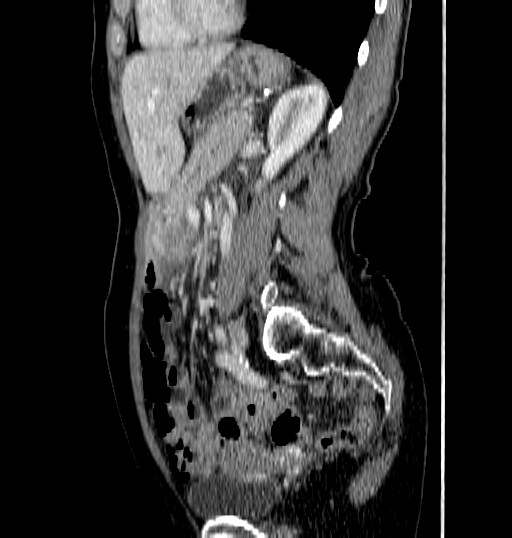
TECHNIQUE: Contrast-enhanced CT, sagittal reformat, soft-tissue window (W 300, L 70).
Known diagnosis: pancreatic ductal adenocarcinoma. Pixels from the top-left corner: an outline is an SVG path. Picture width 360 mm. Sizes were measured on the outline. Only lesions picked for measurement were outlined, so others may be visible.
FINDINGS: Pancreatic mass: 54 × 30 mm, about 100 HU; outline M193 192L197 198L185 206L180 219L183 229L193 232L186 254L178 259H168L146 250V235L152 227L165 224L168 211L166 193Z.